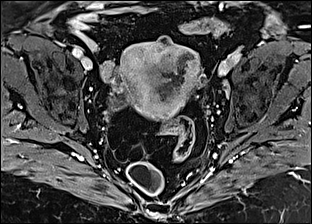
Picture 1: Post-contrast fat-suppressed T1-weighted MRI, axial slice.
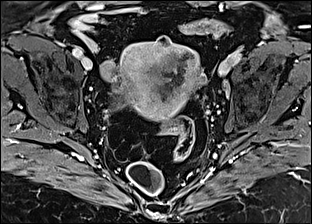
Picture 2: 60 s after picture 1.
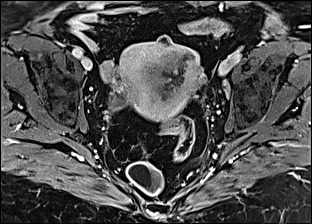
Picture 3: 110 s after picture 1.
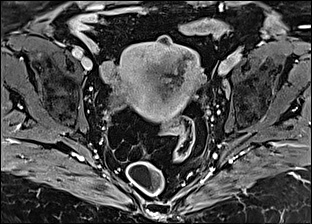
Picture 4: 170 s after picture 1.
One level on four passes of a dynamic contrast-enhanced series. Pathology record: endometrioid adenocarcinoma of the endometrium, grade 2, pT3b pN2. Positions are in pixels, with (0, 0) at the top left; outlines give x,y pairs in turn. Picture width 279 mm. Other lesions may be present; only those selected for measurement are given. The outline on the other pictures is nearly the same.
The uterus with the tumor inside it is seen (7.7 × 7.1 cm); outline (164,36,194,50,199,64,197,80,189,100,177,115,159,121,142,116,130,103,120,79,119,60,123,50,129,46).